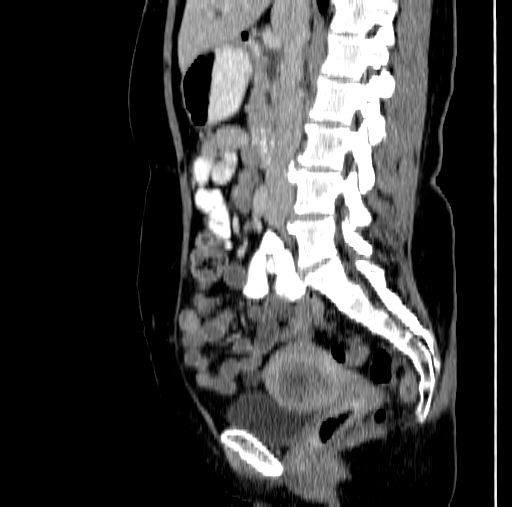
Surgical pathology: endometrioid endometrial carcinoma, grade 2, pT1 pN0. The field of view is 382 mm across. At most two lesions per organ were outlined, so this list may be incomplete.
FINDINGS:
1. The tumor-bearing uterus (part 1 of 3) is seen (17 × 13 mm).
2. Tumor-bearing uterus (part 2 of 3): 84 × 52 mm.
3. Tumor-bearing uterus (part 3 of 3): 14 × 10 mm.
Contrast-enhanced CT, sagittal reformat, soft-tissue window (W 300, L 70).